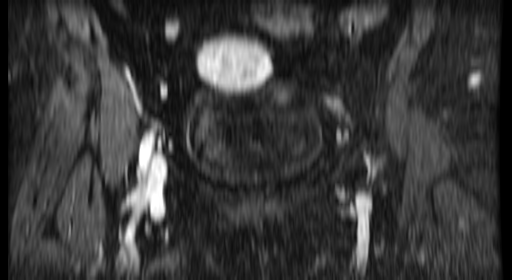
Coronal reformat of a post-contrast fat-suppressed T1-weighted MRI.
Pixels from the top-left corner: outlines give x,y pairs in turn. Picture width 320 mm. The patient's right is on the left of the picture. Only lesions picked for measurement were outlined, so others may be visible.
Measured lesion: An endometrial mass is seen (3.5 cm in long axis); outline (231,41,245,41,256,45,265,56,264,68,258,80,250,84,223,84,216,80,214,74,221,45).
Pathology of the endometrial mass: endometrioid adenocarcinoma of the endometrium.